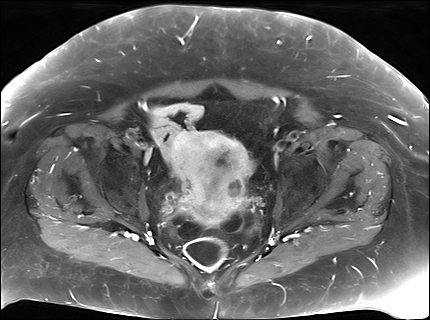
Picture 1: Axial slice of a post-contrast fat-suppressed T1-weighted MRI.
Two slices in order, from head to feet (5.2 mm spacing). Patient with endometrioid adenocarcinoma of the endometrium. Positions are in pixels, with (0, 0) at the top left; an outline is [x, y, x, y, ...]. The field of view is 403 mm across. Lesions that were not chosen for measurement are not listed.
[{"finding": "uterus (wall and tumor together)", "details": "89 × 64 mm", "outline": "[218, 131, 243, 144, 248, 156, 248, 176, 243, 198, 237, 208, 215, 209, 202, 204, 188, 183, 174, 172, 171, 151, 175, 137, 180, 132]"}]
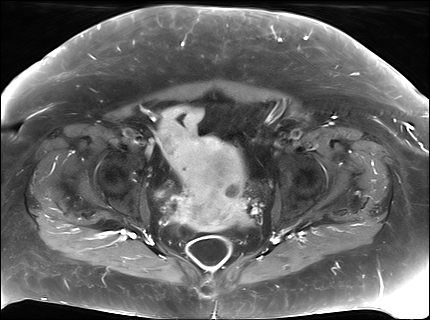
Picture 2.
[{"finding": "uterus (wall and tumor together)", "details": "79 mm in long axis", "outline": "[215, 136, 238, 149, 243, 162, 244, 181, 241, 194, 232, 206, 211, 207, 196, 199, 181, 180, 176, 166, 176, 149, 181, 139]"}]